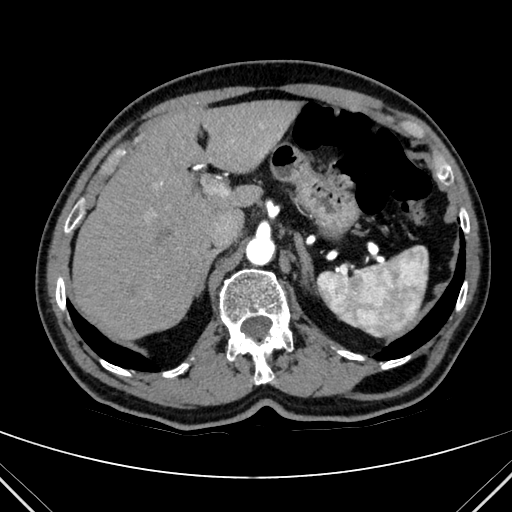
Picture 1: Arterial-phase CT, axial slice, soft-tissue window (W 350, L 50).
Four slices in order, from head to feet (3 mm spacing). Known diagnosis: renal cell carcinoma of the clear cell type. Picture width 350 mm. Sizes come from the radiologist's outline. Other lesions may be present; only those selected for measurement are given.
Lesion in the right adrenal gland: 13 × 6 mm, about 50 HU.
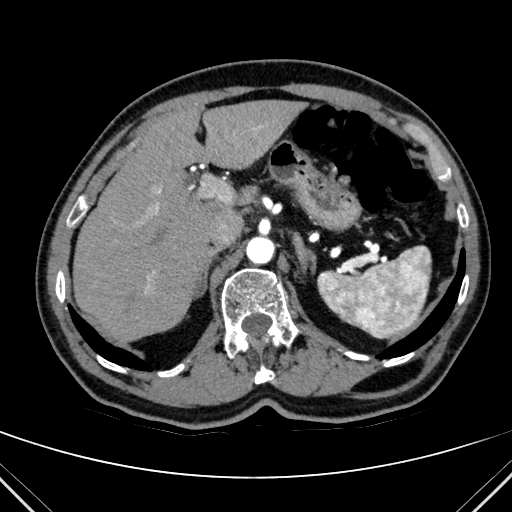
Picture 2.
The picture shows a lesion in the right adrenal gland, 17 mm in long axis, about 20 HU.
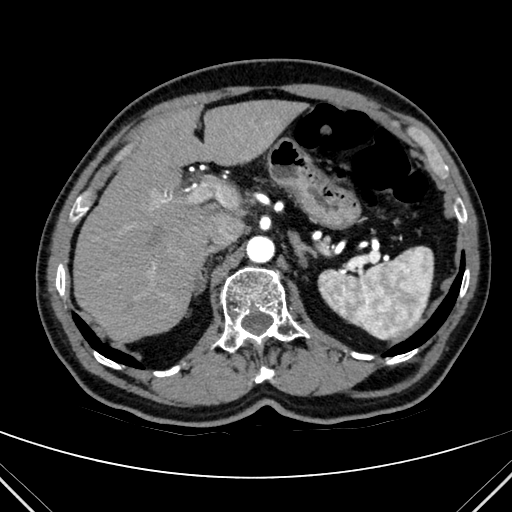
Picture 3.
A lesion in the right adrenal gland is seen (14 mm in long axis, mean 25 HU).
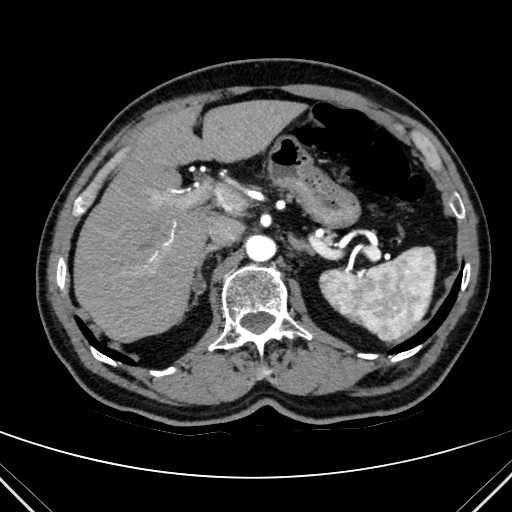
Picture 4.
The picture shows a lesion in the right adrenal gland, 12 × 10 mm, about 20 HU.